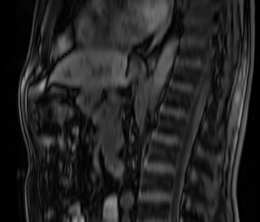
Sagittal reformat of a fat-suppressed T1-weighted MRI.
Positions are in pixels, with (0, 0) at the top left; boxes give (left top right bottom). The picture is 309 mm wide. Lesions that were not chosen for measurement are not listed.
A tumor in the head of the pancreas is seen (24 × 13 mm); box (102 134 113 153).
The tumor in the head of the pancreas proved to be pancreatic ductal adenocarcinoma.